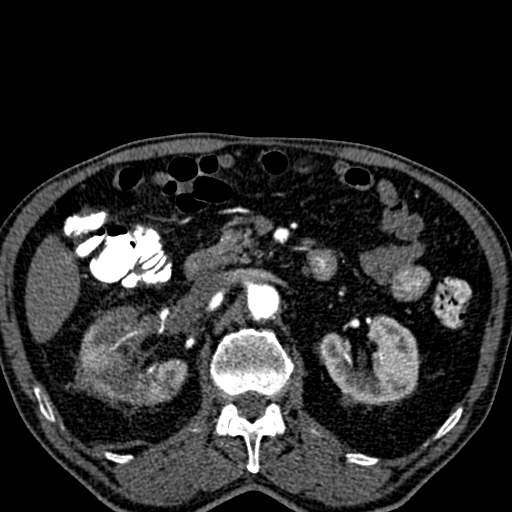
Picture 1: Axial slice of an arterial-phase CT, soft-tissue window (W 450, L 110).
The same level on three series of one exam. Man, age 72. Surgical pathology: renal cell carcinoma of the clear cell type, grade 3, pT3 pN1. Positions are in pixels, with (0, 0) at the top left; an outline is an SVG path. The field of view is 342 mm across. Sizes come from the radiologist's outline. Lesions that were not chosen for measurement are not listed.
The picture shows the outlined region in the right kidney, 93 × 57 mm, mean 60 HU; outline M184 298L194 301L195 317L184 330L146 335L138 342L136 350L143 360L140 371L147 381L145 399L133 402L124 401L93 390L82 383L84 372L105 366L104 358L96 344V329L112 308L128 307L139 314L149 315Z.
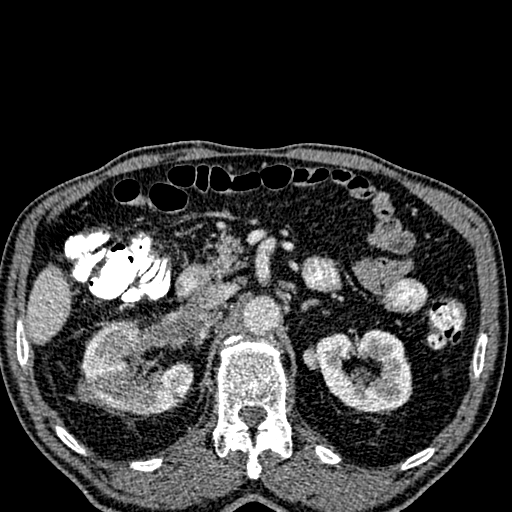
Picture 2: Axial slice of a venous-phase CT, soft-tissue window (W 360, L 60).
The picture shows the outlined region in the right kidney, 89 mm in long axis, averaging 70 HU; outline M189 304L198 305L201 320L193 337L176 346L149 347L140 357L135 375L157 378L160 385L157 399L152 405L136 409L125 406L100 394L94 387L93 380L107 368L96 359V348L108 332L123 323H131L139 330Z.
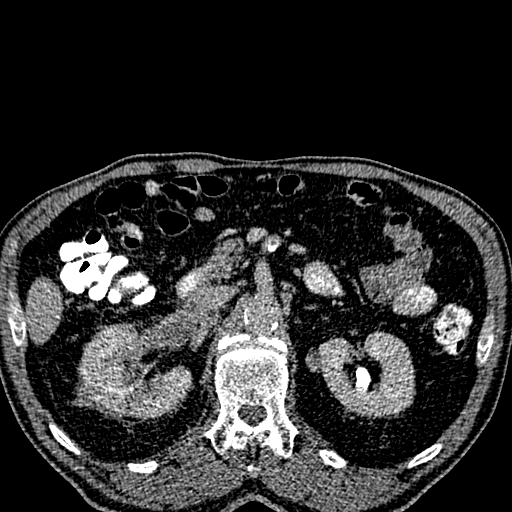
Picture 3: Delayed-phase CT, axial slice, soft-tissue window (W 300, L 70).
Outlined region in the right kidney: 87 mm in long axis, averaging 85 HU; outline M176 311H188L194 314L197 320L196 328L183 345L174 349H146L132 356L129 361L131 373L142 382L159 376H167L173 381V396L161 412L148 417L132 418L107 408L93 397L85 377V366L93 343L103 330L114 325H124L146 333Z.
Mean attenuation of the outlined region in the right kidney: 60 HU on picture 1 (arterial phase), 70 HU on picture 2 (venous phase) and 85 HU on picture 3 (delayed phase).